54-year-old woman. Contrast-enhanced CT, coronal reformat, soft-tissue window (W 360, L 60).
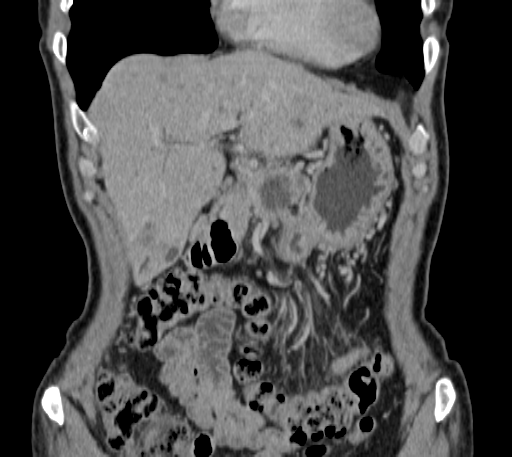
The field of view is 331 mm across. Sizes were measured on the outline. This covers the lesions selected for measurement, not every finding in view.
- Tumor in the head of the pancreas: 3.2 cm in long axis, mean 35 HU
The tumor in the head of the pancreas proved to be pancreatic ductal adenocarcinoma.